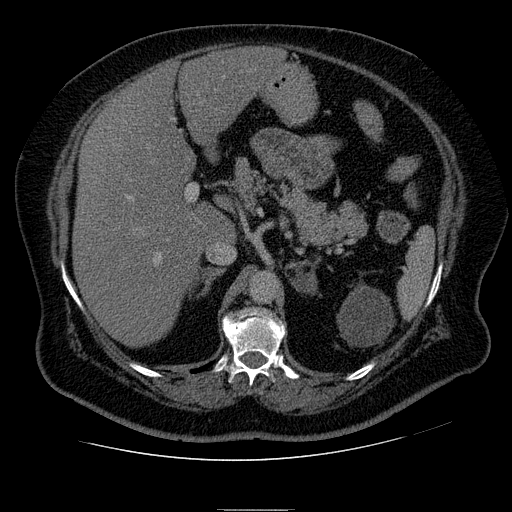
Contrast-enhanced CT, axial slice, soft-tissue window (W 450, L 110).
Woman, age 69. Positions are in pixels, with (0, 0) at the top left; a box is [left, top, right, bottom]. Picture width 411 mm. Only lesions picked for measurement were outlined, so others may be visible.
| Finding | Details | Position |
|---|---|---|
| Left adrenal mass | 3.3 × 2.4 cm | box [284, 260, 317, 296] |
| Mass in the left kidney | 5.0 cm in long axis | box [338, 286, 393, 346] |